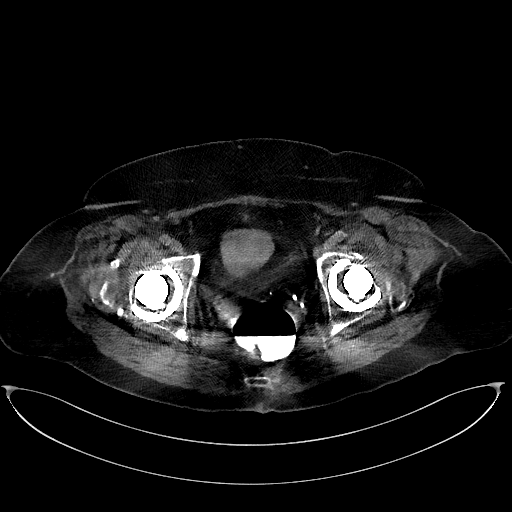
Picture 1: Contrast-enhanced CT (venous phase), axial slice, soft-tissue window (W 400, L 90).
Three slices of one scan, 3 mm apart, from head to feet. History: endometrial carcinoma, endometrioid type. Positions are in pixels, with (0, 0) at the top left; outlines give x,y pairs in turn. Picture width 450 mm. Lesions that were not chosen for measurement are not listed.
FINDINGS: Uterus: 50 × 44 mm, averaging 60 HU; outline (238,229,258,229,269,233,273,248,267,261,244,276,231,276,220,254,222,235).
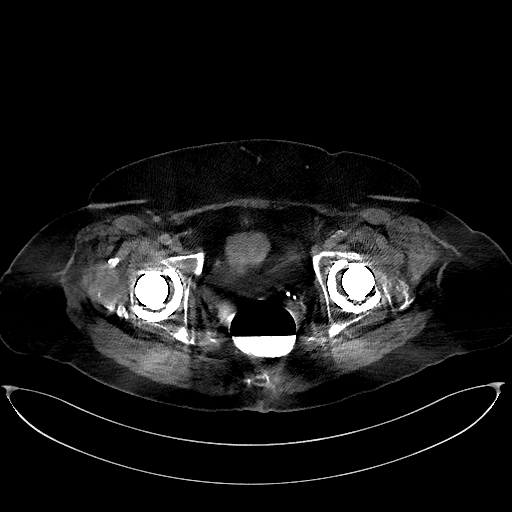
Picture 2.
FINDINGS: Outer part of the uterus: 45 × 37 mm; outline (258,232,264,234,269,243,269,249,263,261,247,269,241,276,233,275,229,269,225,253,228,238,233,234).
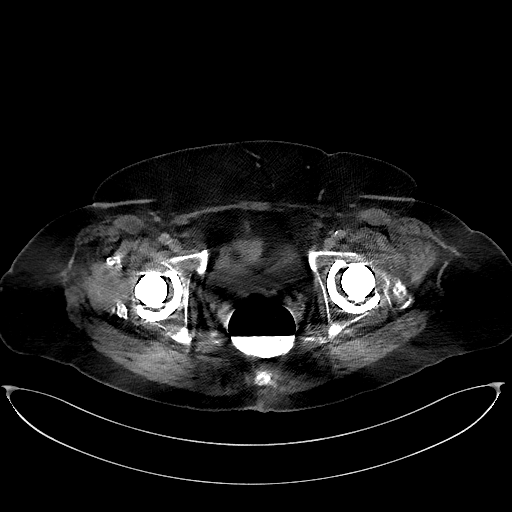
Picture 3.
FINDINGS: The edge of the uterus is seen (27 mm in long axis); outline (255,238,262,239,263,241,263,245,257,261,252,264,247,264,243,263,239,253,234,247,234,242,239,240,249,240).